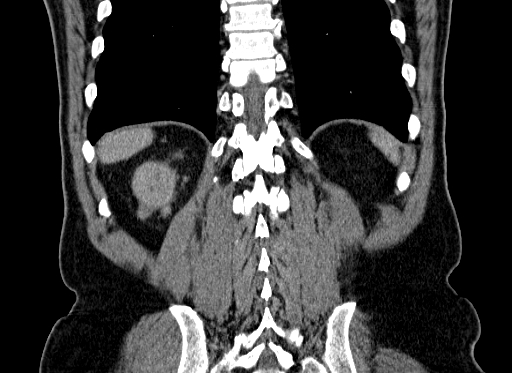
TECHNIQUE: Contrast-enhanced CT (venous phase), coronal reformat, soft-tissue window (W 360, L 60).
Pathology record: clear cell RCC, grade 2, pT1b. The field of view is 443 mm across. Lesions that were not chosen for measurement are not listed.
FINDINGS: A right renal mass is seen (53 × 37 mm, mean 75 HU).